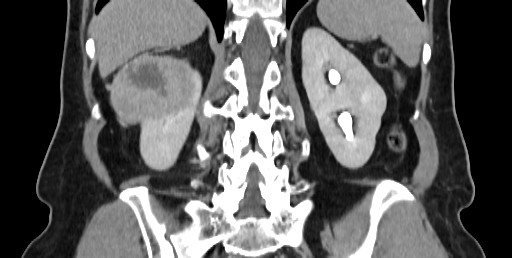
Coronal reformat of a contrast-enhanced CT (delayed phase), soft-tissue window.
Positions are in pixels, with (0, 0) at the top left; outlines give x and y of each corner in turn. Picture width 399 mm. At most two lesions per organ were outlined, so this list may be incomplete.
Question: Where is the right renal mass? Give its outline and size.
Answer: <outline>139 56 176 58 184 62 193 76 193 97 189 109 133 124 119 116 112 103 110 87 114 77 128 62</outline>, 6.7 × 5.2 cm.
The right renal mass proved to be renal cell carcinoma of the clear cell type.